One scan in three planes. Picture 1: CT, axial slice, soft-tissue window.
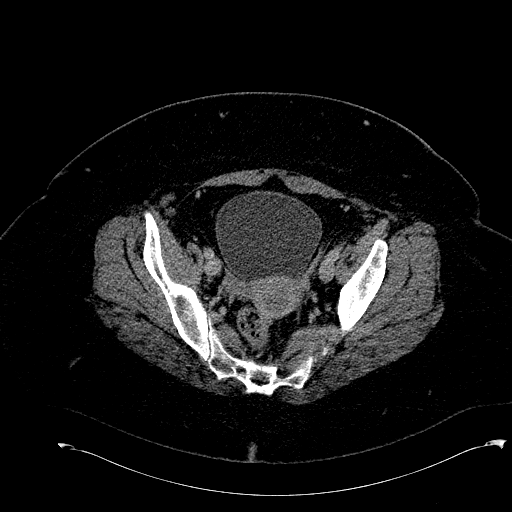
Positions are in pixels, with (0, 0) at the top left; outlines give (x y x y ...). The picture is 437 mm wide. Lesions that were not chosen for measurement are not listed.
The region outlined for the tumor in the uterus is seen (3.1 × 2.7 cm); outline (270 283 280 283 290 285 293 289 293 296 289 306 281 313 274 313 268 311 262 305 258 298 258 289 259 286).
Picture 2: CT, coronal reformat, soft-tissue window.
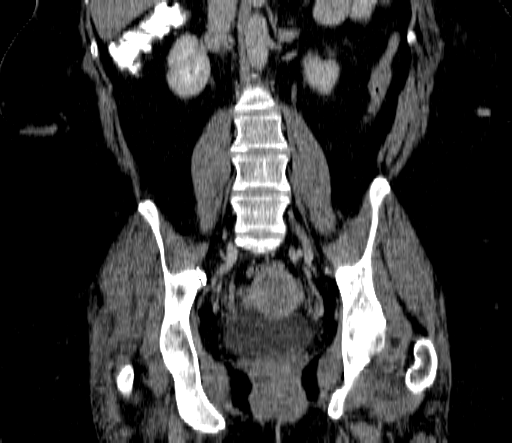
Region outlined for the tumor in the uterus: 4.0 cm in long axis; outline (267 271 276 271 280 274 285 274 291 282 293 290 293 299 290 303 292 308 289 311 266 312 261 308 259 304 260 297 258 293 257 282 261 275).
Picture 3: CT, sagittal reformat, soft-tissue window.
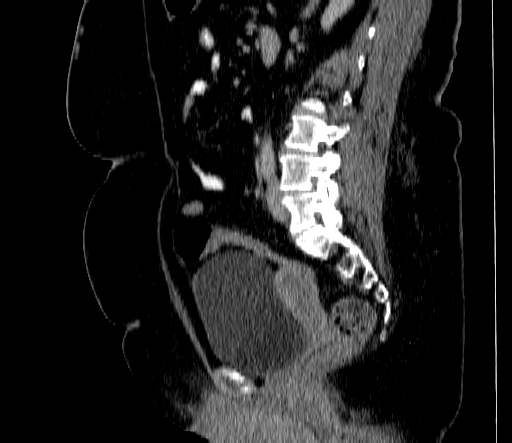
The region outlined for the tumor in the uterus is seen (5.7 × 2.4 cm); outline (284 271 296 271 306 275 313 288 318 315 322 317 322 325 313 326 304 317 294 311 291 300 283 290 281 276).
Over the whole scan the region outlined for the tumor in the uterus measures 3.2 × 2.7 × 4.8 cm (long axis, short axis, height), about 21 mL.
The tumor in the uterus proved to be endometrioid endometrial carcinoma.